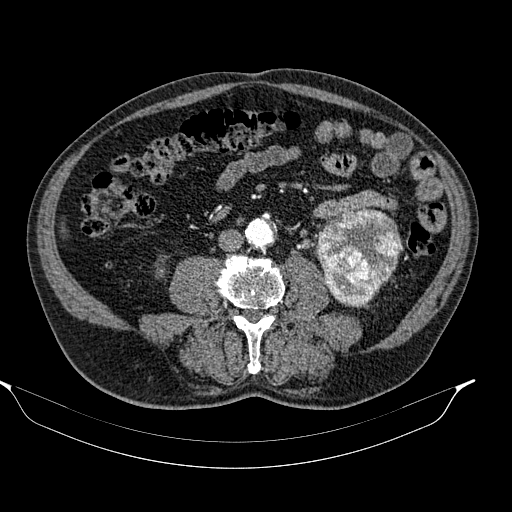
Picture 1: Contrast-enhanced CT (arterial phase), axial slice, soft-tissue window (W 400, L 40).
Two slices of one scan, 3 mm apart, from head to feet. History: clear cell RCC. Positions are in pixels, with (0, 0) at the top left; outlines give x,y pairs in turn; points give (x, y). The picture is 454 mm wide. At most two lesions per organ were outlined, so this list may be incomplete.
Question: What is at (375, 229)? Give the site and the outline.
Answer: Mass in the left kidney, 7.5 × 6.8 cm; outline (369,208,383,212,393,220,397,229,398,248,395,267,387,279,370,282,348,272,330,271,321,265,317,254,319,233,336,215).
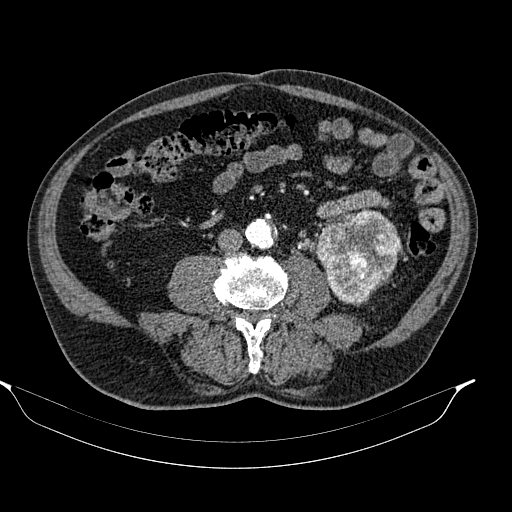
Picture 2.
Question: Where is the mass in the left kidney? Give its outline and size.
Answer: Outline (359,210,375,211,384,215,392,224,398,243,390,276,379,282,368,282,324,267,317,256,316,244,319,231,328,221,339,215), 7.5 × 6.3 cm.